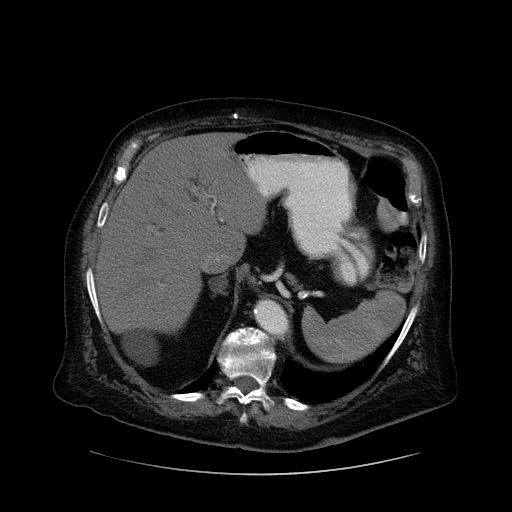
Picture 1: Contrast-enhanced CT, axial slice, soft-tissue window (W 450, L 110).
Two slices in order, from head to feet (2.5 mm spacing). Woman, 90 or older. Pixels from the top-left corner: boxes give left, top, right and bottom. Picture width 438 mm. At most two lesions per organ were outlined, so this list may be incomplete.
Measured lesion: A right adrenal lesion is seen (1.7 × 1.5 cm); <box>208 276 227 292</box>.
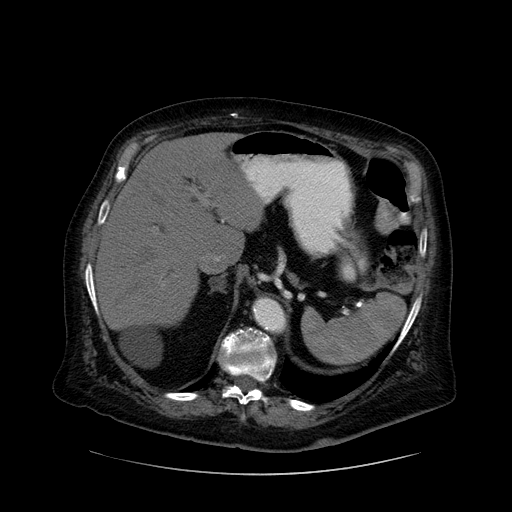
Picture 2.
The picture shows a right adrenal lesion, 1.6 × 1.2 cm; <box>208 276 225 290</box>.